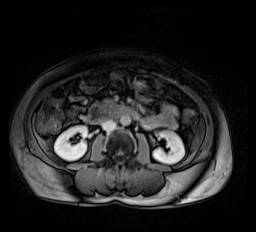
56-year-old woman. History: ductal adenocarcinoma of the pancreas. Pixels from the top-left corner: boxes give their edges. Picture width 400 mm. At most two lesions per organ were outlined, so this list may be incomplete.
The picture shows the edge of the mass in the pancreas, 23 × 18 mm; box (left=105, top=99, right=118, bottom=110).
Post-contrast fat-suppressed T1-weighted MRI, axial slice.